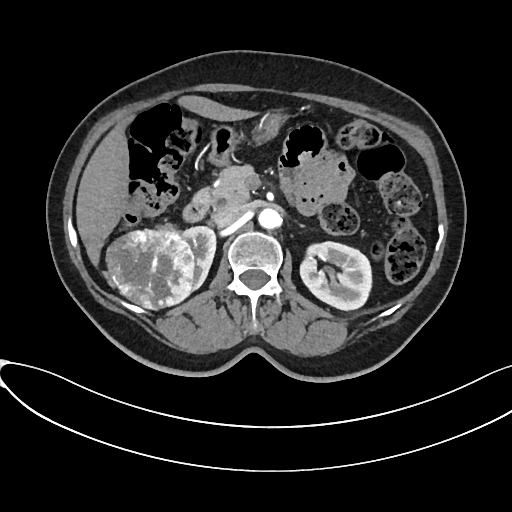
Picture 1: Contrast-enhanced CT (arterial phase), axial slice, soft-tissue window (W 400, L 40).
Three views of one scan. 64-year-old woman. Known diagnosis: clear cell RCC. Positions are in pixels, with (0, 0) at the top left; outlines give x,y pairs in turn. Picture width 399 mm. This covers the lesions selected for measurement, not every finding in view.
Measured lesion: Tumor in the right kidney: 7.2 cm in long axis; outline (142,229,163,229,176,232,186,239,193,257,192,288,186,298,171,306,150,308,130,300,118,290,106,266,107,253,116,240,127,233).
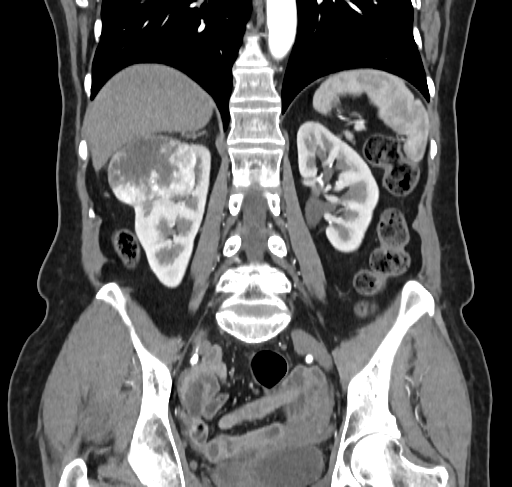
Picture 2: Contrast-enhanced CT (arterial phase), coronal reformat, soft-tissue window.
The picture shows a tumor in the right kidney, 7.1 × 5.3 cm; outline (144,135,166,135,180,139,192,147,192,158,195,161,193,167,195,184,189,195,184,197,169,197,145,205,130,205,121,201,109,182,107,170,110,160,127,141).
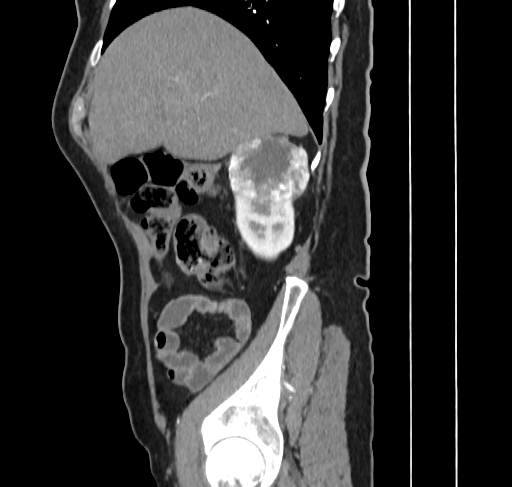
Picture 3: Sagittal reformat of a contrast-enhanced CT (arterial phase), soft-tissue window.
A tumor in the right kidney is seen (6.7 × 5.5 cm); outline (258,135,273,135,289,141,299,147,306,160,308,175,302,190,292,192,291,198,279,205,243,199,235,193,230,184,229,157,233,151,229,149,232,146).
Whole tumor in the right kidney: 7.3 × 6.5 × 5.8 cm (long axis, short axis, height); volume about 130 mL.